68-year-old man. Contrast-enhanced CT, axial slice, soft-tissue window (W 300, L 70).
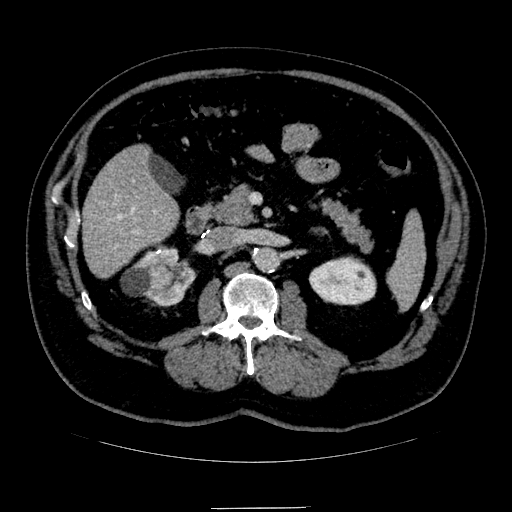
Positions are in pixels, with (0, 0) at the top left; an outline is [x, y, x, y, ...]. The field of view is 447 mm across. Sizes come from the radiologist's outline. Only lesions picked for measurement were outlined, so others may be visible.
- Mass in the right kidney: 29 mm in long axis, averaging 15 HU; outline [133, 267, 140, 267, 146, 269, 148, 271, 151, 284, 148, 290, 144, 293, 137, 295, 130, 295, 127, 294, 122, 290, 120, 284, 121, 276, 123, 273]
- Region outlined for the mass in the right kidney: outline [155, 265, 161, 265, 166, 267, 172, 273, 171, 283, 163, 288, 154, 287, 153, 285, 150, 271, 151, 267]
Pathology of the mass in the right kidney: clear cell renal cell carcinoma.